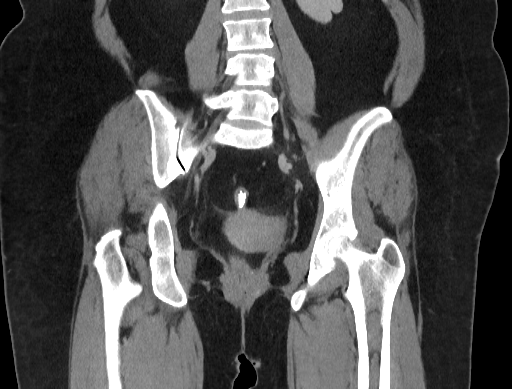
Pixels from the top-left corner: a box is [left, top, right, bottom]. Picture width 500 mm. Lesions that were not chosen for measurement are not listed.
The tumor-bearing uterus is seen (61 × 40 mm); box [223, 209, 283, 251].
Tissue diagnosis of the tumor in the uterus: endometrioid adenocarcinoma of the endometrium.
Coronal reformat of a venous-phase CT, soft-tissue window.